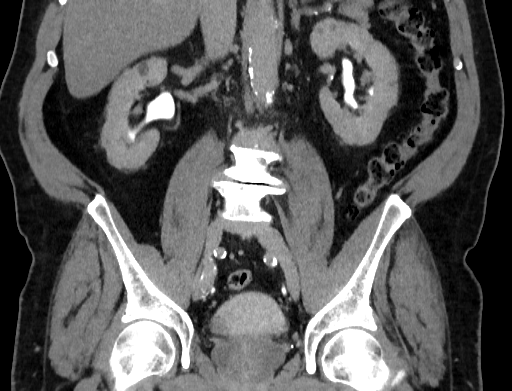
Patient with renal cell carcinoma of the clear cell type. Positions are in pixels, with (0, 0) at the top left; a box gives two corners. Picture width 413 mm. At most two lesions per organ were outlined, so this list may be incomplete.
FINDINGS:
1. Bladder lesion: 1.8 × 1.5 cm; box x1=210 y1=315 x2=229 y2=334.
2. Outer part of the left renal mass: 4.0 × 2.7 cm; box x1=356 y1=46 x2=397 y2=88.
Coronal reformat of a contrast-enhanced CT (delayed phase), soft-tissue window.